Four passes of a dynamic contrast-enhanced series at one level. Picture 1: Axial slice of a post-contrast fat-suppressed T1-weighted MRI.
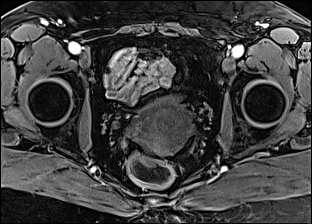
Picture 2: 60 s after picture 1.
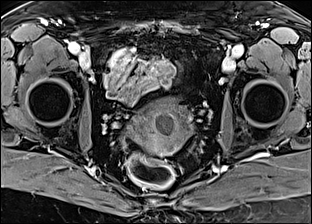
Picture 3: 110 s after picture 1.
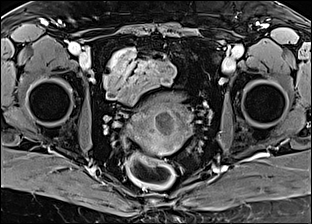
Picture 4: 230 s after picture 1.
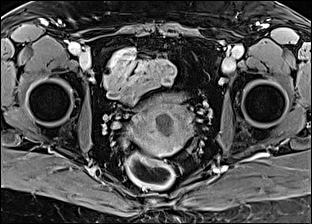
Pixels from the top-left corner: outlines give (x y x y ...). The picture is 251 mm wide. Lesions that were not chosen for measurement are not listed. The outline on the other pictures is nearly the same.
The uterus (wall and tumor together) is seen (48 × 42 mm); outline (174 104 185 110 190 122 190 133 183 145 173 153 161 156 138 146 132 135 135 119 155 105).
Compared with picture 1, the uterus (wall and tumor together) has a signal of 1.6× on picture 2, 1.8× on picture 3 and 1.8× on picture 4.
Pathology of the tumor in the uterus: endometrial carcinoma, endometrioid type.